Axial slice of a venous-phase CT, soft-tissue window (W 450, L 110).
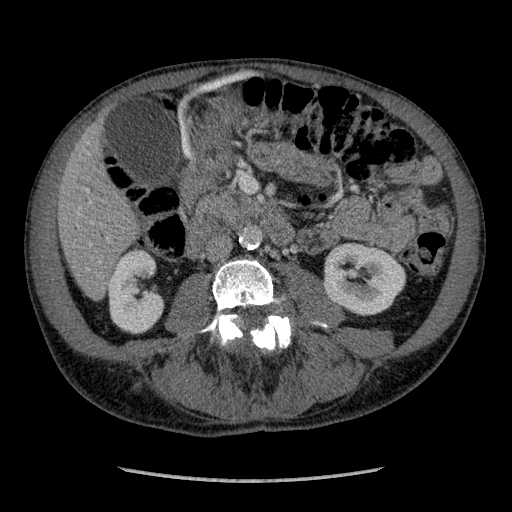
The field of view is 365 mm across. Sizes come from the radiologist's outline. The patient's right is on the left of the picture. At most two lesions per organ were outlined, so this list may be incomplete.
Selected for measurement: Tumor in the head of the pancreas: 4.3 × 2.8 cm, averaging 90 HU.
Tissue diagnosis of the tumor in the head of the pancreas: pancreatic ductal adenocarcinoma.